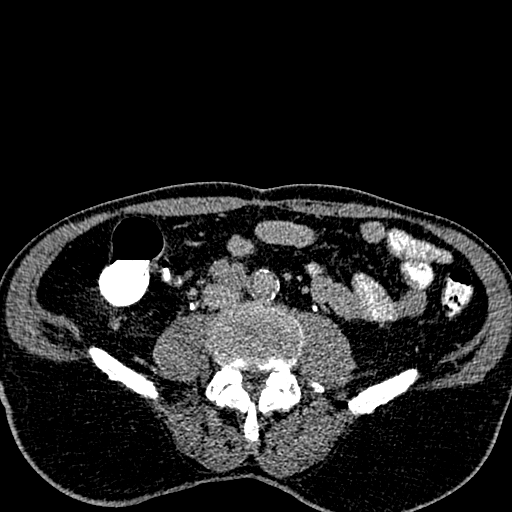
Picture 1: Delayed-phase CT, axial slice, soft-tissue window (W 300, L 70).
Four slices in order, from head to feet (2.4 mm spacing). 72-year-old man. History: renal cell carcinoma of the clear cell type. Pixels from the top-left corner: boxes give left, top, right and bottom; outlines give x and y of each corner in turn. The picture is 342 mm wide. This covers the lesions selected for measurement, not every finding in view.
Measured lesion:
- Para-aortic lymph node: 25 × 19 mm; <outline>217 260 224 260 230 265 234 262 240 262 243 265 246 278 240 289 232 289 216 281 212 277 210 269</outline>
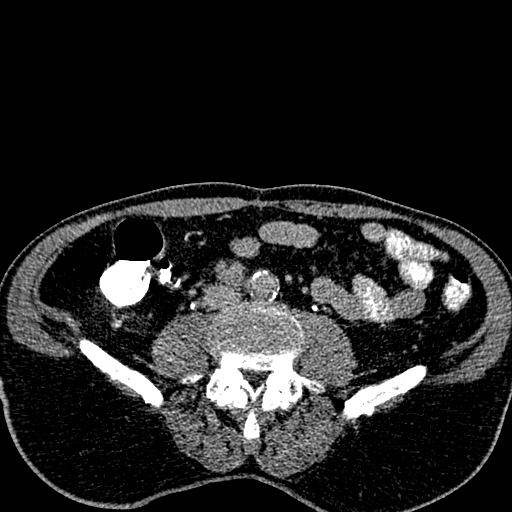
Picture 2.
- Para-aortic lymph node: 17 mm in short axis; <outline>218 261 224 262 229 267 232 263 236 261 239 262 243 270 243 276 240 283 237 284 228 284 221 281 217 277 216 271 216 266</outline>
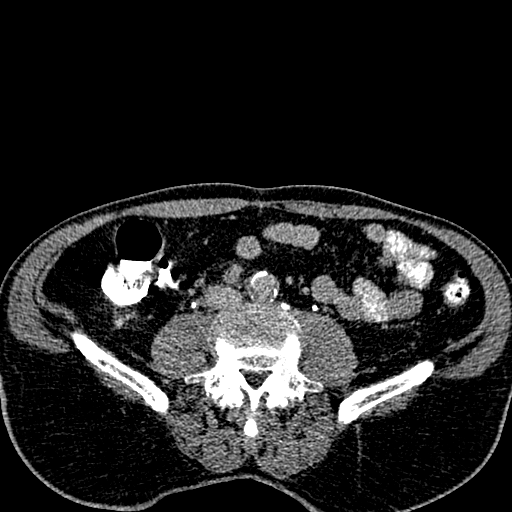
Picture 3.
- Outer part of the para-aortic lymph node: 14 × 10 mm; <outline>232 264 238 264 241 271 238 279 233 281 225 281 224 272 227 267</outline>
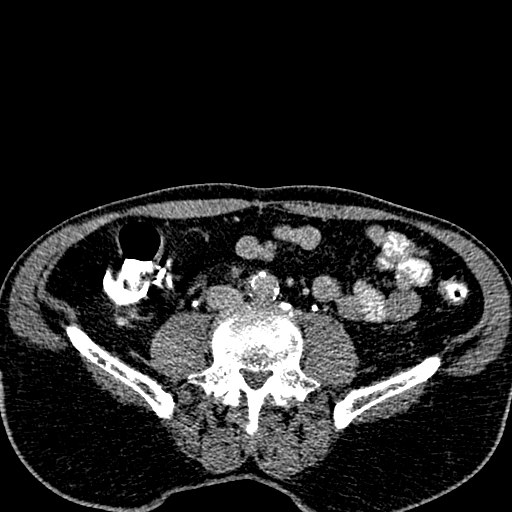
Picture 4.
- Outer part of the para-aortic lymph node: 8 mm in short axis; <box>229 267 240 278</box>